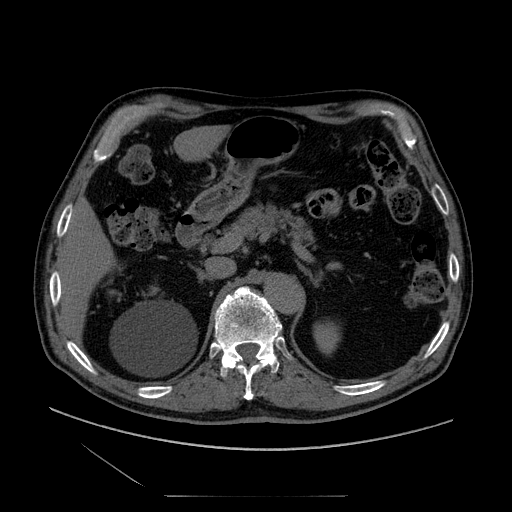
Picture 1: Axial slice of a contrast-enhanced CT (delayed phase), soft-tissue window.
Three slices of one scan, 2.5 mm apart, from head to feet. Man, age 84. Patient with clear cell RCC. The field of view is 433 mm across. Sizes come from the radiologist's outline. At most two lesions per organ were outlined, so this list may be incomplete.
Measured lesion:
- Edge of the tumor in the right kidney: 10 × 6 mm
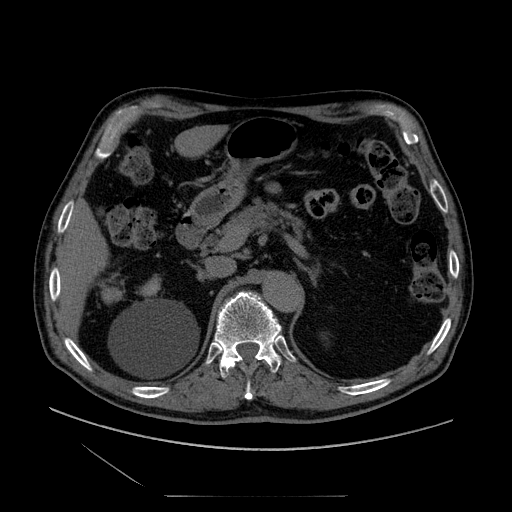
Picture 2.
- Outer part of the tumor in the right kidney: 29 × 25 mm
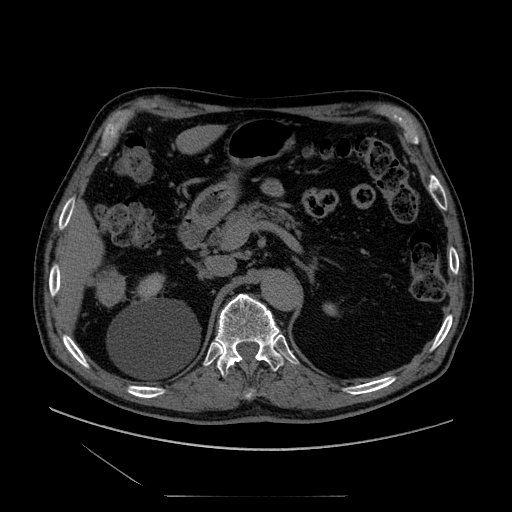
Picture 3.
- Tumor in the right kidney: 36 × 32 mm